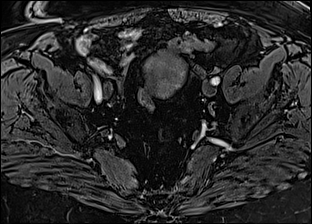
Picture 1: Post-contrast fat-suppressed T1-weighted MRI, axial slice.
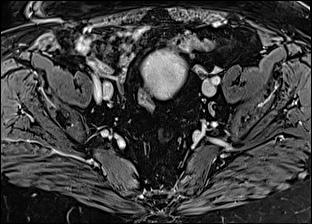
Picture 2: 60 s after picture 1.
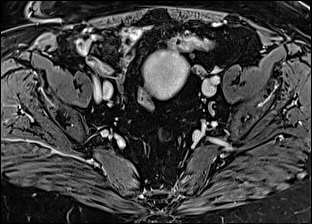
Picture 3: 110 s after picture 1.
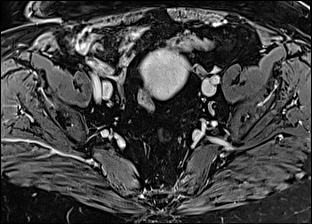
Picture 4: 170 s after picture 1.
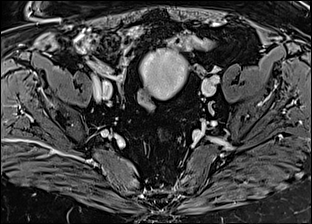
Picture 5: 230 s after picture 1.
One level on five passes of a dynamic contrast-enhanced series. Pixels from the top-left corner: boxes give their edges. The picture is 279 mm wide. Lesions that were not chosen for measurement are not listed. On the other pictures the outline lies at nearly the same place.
- Uterus: 4.6 × 4.2 cm; box (left=140, top=49, right=186, bottom=99)
Signal of the uterus, relative to picture 1: 2.2× on picture 2, 2.2× on picture 3, 2.3× on picture 4 and 2.3× on picture 5.